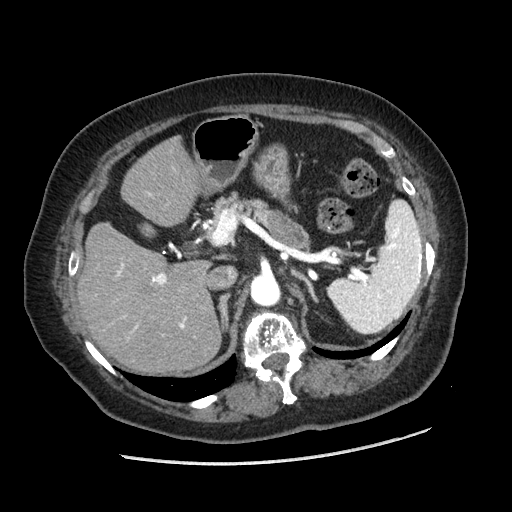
Picture 1: Axial slice of a contrast-enhanced CT, soft-tissue window (W 400, L 50).
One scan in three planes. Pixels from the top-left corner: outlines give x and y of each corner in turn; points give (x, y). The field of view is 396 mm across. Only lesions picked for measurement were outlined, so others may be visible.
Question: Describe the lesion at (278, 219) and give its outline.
Answer: Tumor in the pancreas, 4.3 × 2.0 cm; <outline>269 209 279 211 299 223 308 235 309 241 306 246 302 248 293 248 275 239 262 223 263 212</outline>.
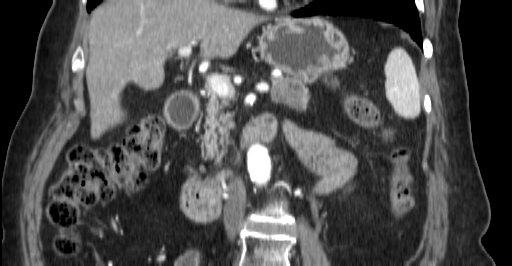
Picture 2: Contrast-enhanced CT, coronal reformat, soft-tissue window.
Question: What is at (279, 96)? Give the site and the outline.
Answer: Tumor in the pancreas, 3.3 cm in long axis; <outline>286 77 299 78 302 84 307 89 307 94 300 96 304 103 305 110 296 110 289 107 284 102 277 105 270 94 272 92 271 88 273 80 281 80</outline>.
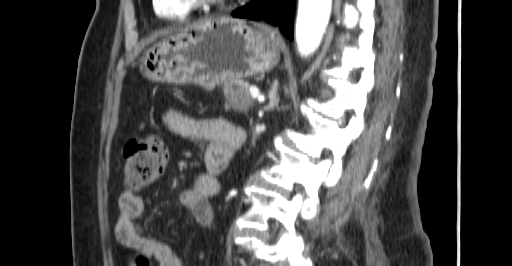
Picture 3: Sagittal reformat of a contrast-enhanced CT, soft-tissue window.
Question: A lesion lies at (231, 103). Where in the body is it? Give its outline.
Answer: Tumor in the pancreas, 2.9 × 2.2 cm; <outline>232 77 241 77 243 78 244 81 248 83 246 94 251 96 251 104 242 113 237 110 227 110 225 109 224 104 229 96 224 94 222 88 225 83</outline>.
Whole tumor in the pancreas: 4.3 × 2.0 cm across and 2.8 cm from top to bottom; volume about 11 mL.